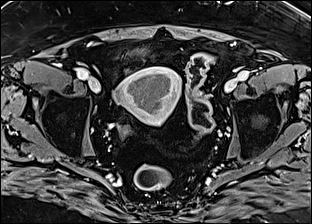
Picture 1: Axial slice of a fat-suppressed T1-weighted MRI.
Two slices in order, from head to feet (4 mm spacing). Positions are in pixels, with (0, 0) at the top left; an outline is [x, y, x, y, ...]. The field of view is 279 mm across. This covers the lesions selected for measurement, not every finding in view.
- Uterus (wall and tumor together): 6.1 × 5.3 cm; outline [150, 67, 169, 68, 180, 75, 182, 83, 181, 94, 172, 111, 160, 125, 151, 125, 138, 119, 118, 102, 115, 94, 117, 86, 124, 79]
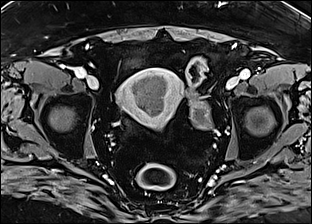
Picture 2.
- Uterus (wall and tumor together): 6.2 × 5.7 cm; outline [151, 68, 173, 72, 184, 87, 183, 96, 173, 114, 159, 131, 137, 121, 117, 99, 117, 90, 126, 78]
Pathology of the tumor in the uterus: endometrioid endometrial carcinoma.